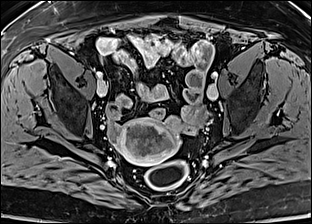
Picture 1: Axial slice of a post-contrast fat-suppressed T1-weighted MRI.
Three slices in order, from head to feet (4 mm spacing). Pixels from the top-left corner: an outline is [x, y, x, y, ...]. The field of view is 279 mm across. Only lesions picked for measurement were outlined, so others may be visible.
The picture shows the uterus with the tumor inside it, 5.7 × 4.3 cm; outline [139, 118, 157, 120, 178, 133, 180, 146, 175, 154, 156, 164, 137, 165, 123, 157, 119, 150, 120, 127].
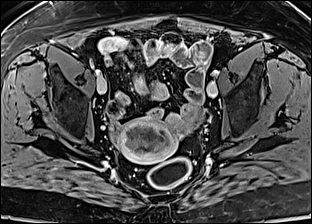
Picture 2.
The picture shows the uterus with the tumor inside it, 5.3 cm in long axis; outline [137, 118, 161, 121, 174, 131, 177, 142, 175, 150, 167, 158, 157, 162, 143, 164, 133, 161, 120, 149, 121, 128].
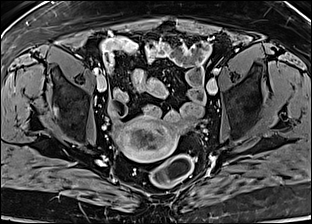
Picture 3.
Uterus with the tumor inside it: 5.5 cm in long axis; outline [139, 116, 153, 116, 172, 126, 177, 136, 173, 152, 152, 161, 132, 160, 122, 154, 117, 142, 119, 130, 125, 123].
The tumor in the uterus proved to be endometrioid endometrial carcinoma.